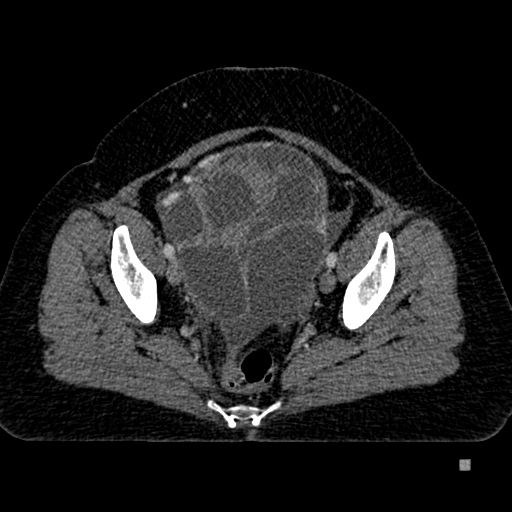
Picture 1: Axial slice of a contrast-enhanced CT (venous phase), soft-tissue window (W 450, L 110).
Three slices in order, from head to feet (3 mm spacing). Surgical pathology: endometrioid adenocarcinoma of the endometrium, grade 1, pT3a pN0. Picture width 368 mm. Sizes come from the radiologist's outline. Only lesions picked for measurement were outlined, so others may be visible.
Uterus with the tumor inside it: 158 mm in long axis, mean 30 HU.
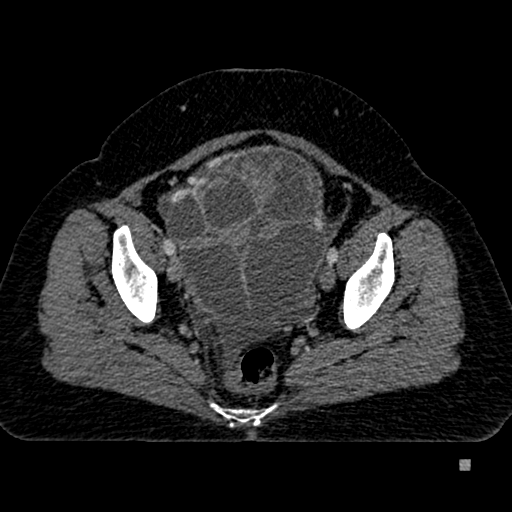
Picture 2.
The uterus with the tumor inside it is seen (162 × 123 mm, about 30 HU).
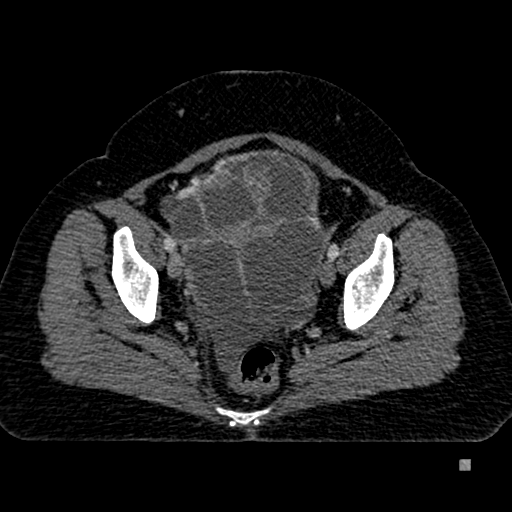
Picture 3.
Uterus with the tumor inside it: 163 × 121 mm, averaging 30 HU.